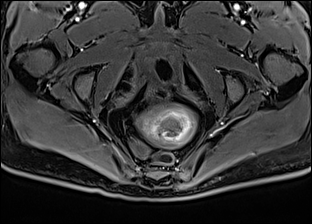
Picture 1: Oblique axial slice of a post-contrast fat-suppressed T1-weighted MRI.
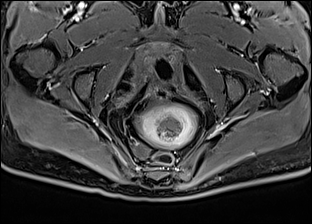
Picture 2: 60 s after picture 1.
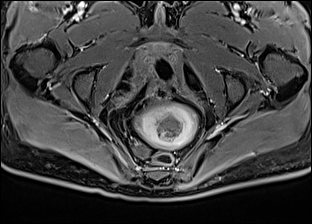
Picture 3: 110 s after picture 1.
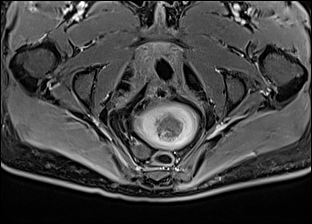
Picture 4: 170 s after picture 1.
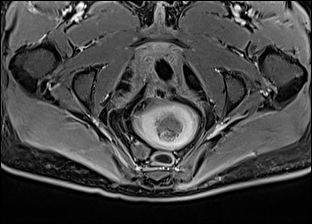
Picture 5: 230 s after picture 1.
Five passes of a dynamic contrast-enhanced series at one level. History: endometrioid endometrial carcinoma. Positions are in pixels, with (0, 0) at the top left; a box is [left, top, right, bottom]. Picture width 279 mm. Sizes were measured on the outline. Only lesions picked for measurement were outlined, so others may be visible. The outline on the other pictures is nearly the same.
Uterus: 46 × 39 mm; box [142, 105, 192, 148].